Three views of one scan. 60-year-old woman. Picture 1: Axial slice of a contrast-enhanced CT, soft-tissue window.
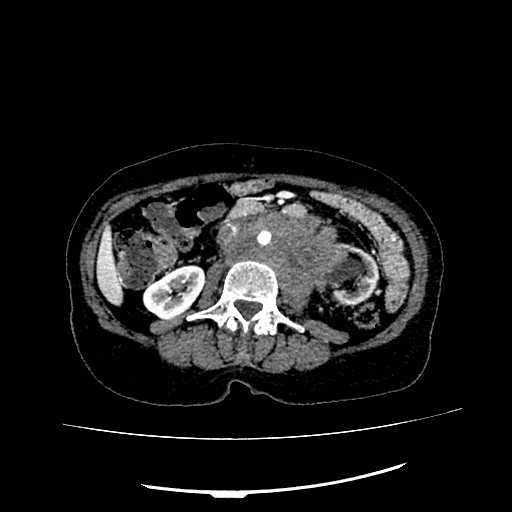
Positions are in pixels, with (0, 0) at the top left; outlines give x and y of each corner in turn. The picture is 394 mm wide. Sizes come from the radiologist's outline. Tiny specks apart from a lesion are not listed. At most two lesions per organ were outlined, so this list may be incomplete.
Mass in the retroperitoneum: 9.6 × 7.2 cm; <outline>274 212 290 217 315 216 322 221 317 233 334 227 337 244 345 249 346 255 325 273 321 288 313 289 304 307 292 309 283 300 269 267 248 260 232 263 223 254 222 246 243 219</outline>.
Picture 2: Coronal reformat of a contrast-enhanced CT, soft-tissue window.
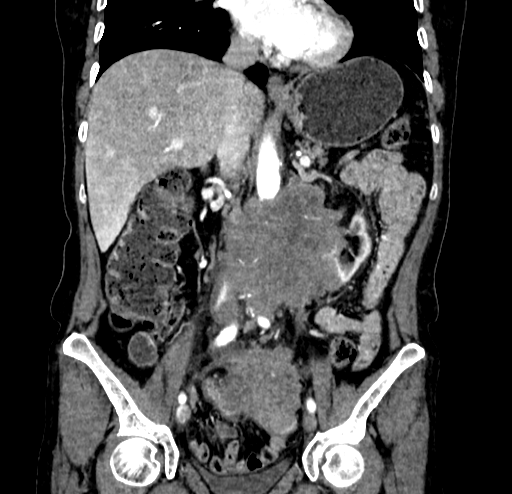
Pelvic mass (part 1 of 2): 6.9 × 5.4 cm; <outline>276 344 292 349 289 361 291 363 288 364 294 367 301 383 299 407 290 407 294 410 286 413 227 410 222 395 226 376 234 363 264 357 259 356 269 355 263 354 267 352 265 349 273 348</outline>. The picture shows a pelvic mass (part 2 of 2), 1.7 × 0.5 cm; <outline>263 336 278 336 280 337 271 337 271 339 266 341 267 342 262 342 259 340 264 339 260 337</outline>. Mass in the retroperitoneum: 11.0 × 9.2 cm; <outline>284 186 316 186 324 191 322 205 338 213 333 226 338 228 332 230 343 235 345 241 350 243 323 254 335 265 335 276 341 283 336 290 310 294 302 301 288 301 278 305 270 317 253 313 246 300 250 295 228 284 225 268 229 254 229 243 225 241 238 229 235 228 238 226 234 221 234 213 246 205 274 197</outline>. Retroperitoneal lesion: 2.2 × 0.7 cm; <outline>291 175 295 175 300 179 306 181 307 184 317 185 299 185 289 183</outline>.
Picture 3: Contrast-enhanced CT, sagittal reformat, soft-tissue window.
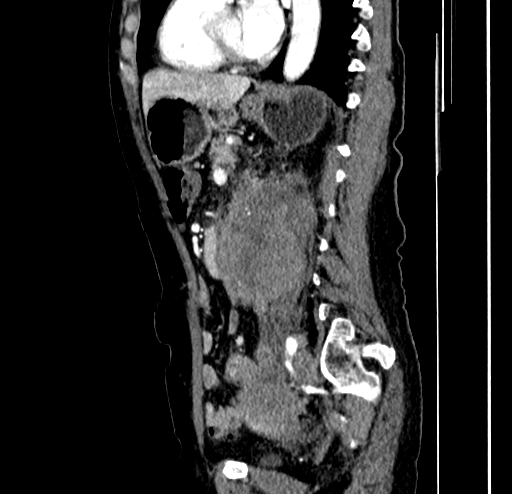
Retroperitoneal lesion: 2.0 × 0.8 cm; <outline>245 175 255 175 261 183 254 183 253 185 243 185 236 183 238 181 247 180 247 179 242 177</outline>. A mass in the retroperitoneum is seen (10.0 × 7.5 cm); <outline>265 182 287 182 297 191 288 200 290 224 286 227 291 230 291 235 308 241 293 243 308 254 290 267 280 269 276 279 272 281 272 284 286 290 266 301 241 303 227 295 213 255 216 251 217 239 221 235 218 229 225 226 218 220 227 218 228 203 232 198 232 193 238 189</outline>. The picture shows a pelvic mass, 6.0 cm in long axis; <outline>267 347 276 353 276 362 287 375 285 382 289 383 291 389 304 401 303 411 286 414 257 413 256 408 245 400 247 396 240 392 244 382 241 378 245 370 257 364 256 348</outline>.
Whole mass in the retroperitoneum: 9.6 × 7.2 × 10.8 cm (long axis, short axis, height); volume about 250 mL.